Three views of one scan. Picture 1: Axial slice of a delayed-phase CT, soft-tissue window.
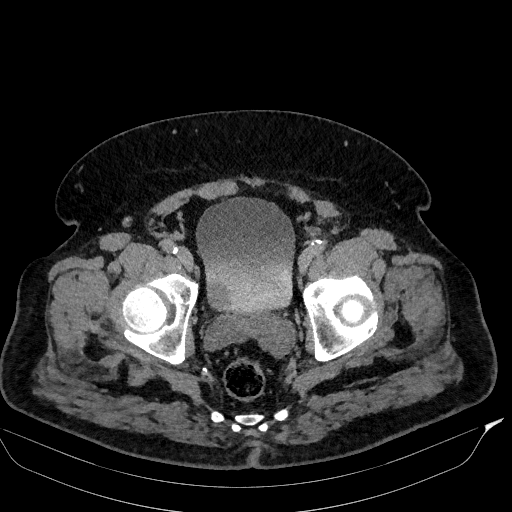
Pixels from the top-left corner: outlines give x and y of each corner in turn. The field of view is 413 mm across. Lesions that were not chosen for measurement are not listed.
[{"finding": "bladder lesion", "details": "26 × 21 mm", "outline": "<outline>218 281 224 283 228 287 231 296 231 302 229 307 224 309 217 309 210 306 208 303 206 289 207 284 209 282</outline>"}]
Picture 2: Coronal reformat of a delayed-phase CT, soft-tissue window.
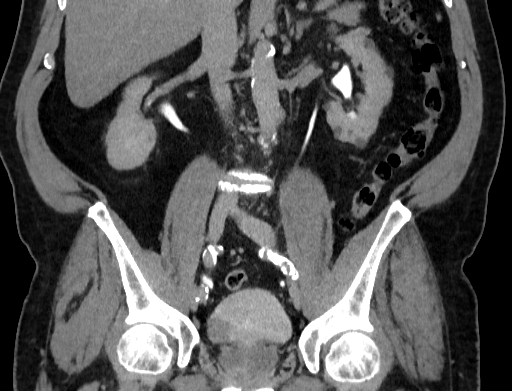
[{"finding": "bladder lesion", "details": "22 × 20 mm", "outline": "<outline>214 315 218 315 228 321 231 330 230 335 228 338 217 342 209 339 207 333 208 321</outline>"}, {"finding": "edge of the mass in the left kidney", "details": "13 mm in long axis", "outline": "<outline>369 52 375 52 382 58 380 61 375 61 366 58</outline>"}]
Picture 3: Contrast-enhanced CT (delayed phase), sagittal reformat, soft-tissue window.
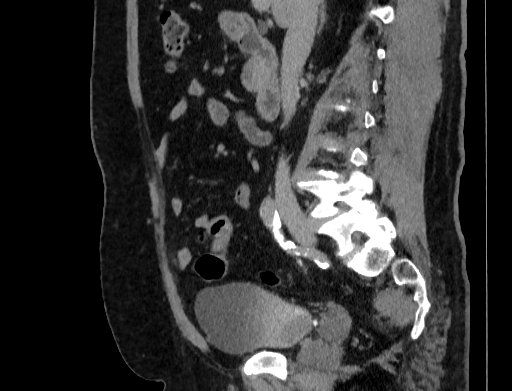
[{"finding": "bladder lesion", "details": "31 mm in long axis", "outline": "<outline>296 315 307 315 310 322 309 332 296 342 280 341 277 336 291 318</outline>"}]
Over the whole scan the bladder lesion measures 26 × 21 mm across and 23 mm from top to bottom, about 5.9 mL.